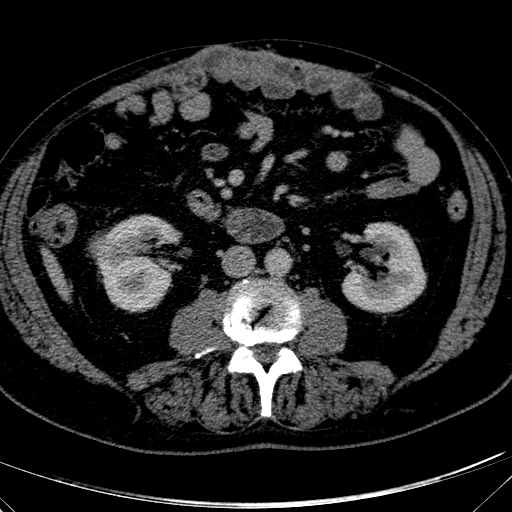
Axial slice of a venous-phase CT, soft-tissue window (W 300, L 70), mean of 3 thin slices.
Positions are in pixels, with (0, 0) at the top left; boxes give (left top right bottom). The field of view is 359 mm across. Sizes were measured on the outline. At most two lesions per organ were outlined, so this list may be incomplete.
Selected for measurement:
- Right renal mass: 26 × 18 mm, averaging 70 HU; box (88 236 120 265)
The right renal mass proved to be clear cell renal cell carcinoma.